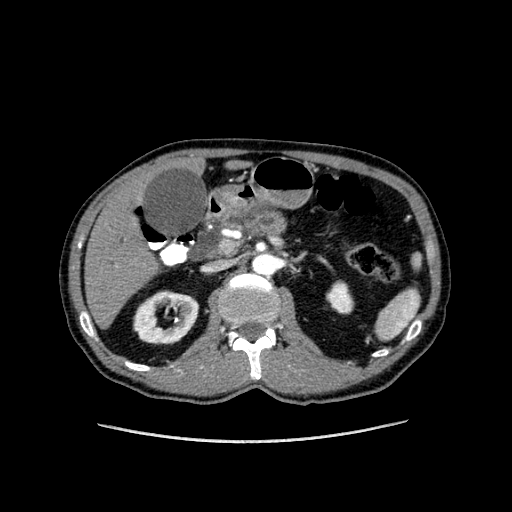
Picture 1: Axial slice of an arterial-phase CT, soft-tissue window.
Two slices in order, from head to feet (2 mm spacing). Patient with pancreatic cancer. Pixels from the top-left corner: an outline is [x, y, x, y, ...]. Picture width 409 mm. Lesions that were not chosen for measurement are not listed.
- Edge of the pancreatic mass: 28 mm in long axis; outline [259, 204, 270, 204, 273, 208, 273, 210, 263, 212, 250, 220, 242, 220, 239, 215, 240, 211]
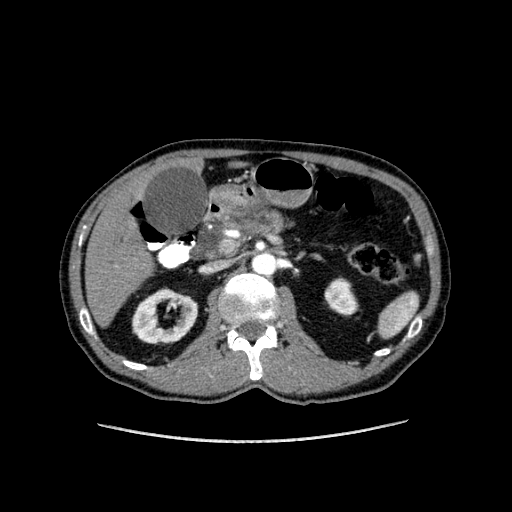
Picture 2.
- Pancreatic mass: 32 × 14 mm; outline [250, 204, 264, 204, 268, 207, 268, 211, 263, 213, 253, 222, 235, 223, 232, 222, 230, 216, 230, 211, 232, 208, 241, 208]